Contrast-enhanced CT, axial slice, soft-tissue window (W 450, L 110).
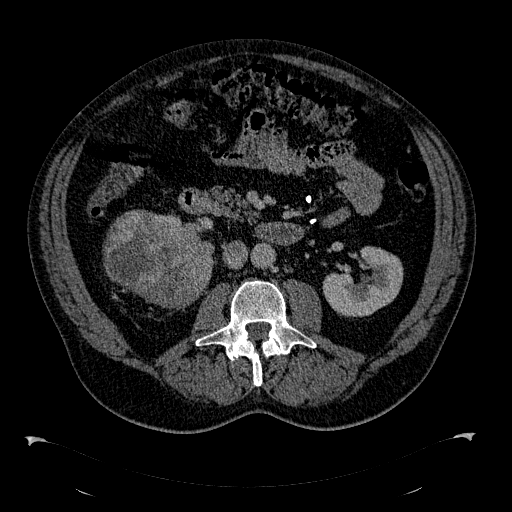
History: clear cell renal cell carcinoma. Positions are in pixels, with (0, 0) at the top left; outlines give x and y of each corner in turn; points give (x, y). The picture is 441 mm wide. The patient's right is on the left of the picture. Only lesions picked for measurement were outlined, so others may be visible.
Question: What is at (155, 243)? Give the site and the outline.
Answer: Mass in the right kidney, 98 × 71 mm, averaging 60 HU; <outline>136 209 155 213 195 232 202 240 213 245 214 251 211 255 210 277 196 300 186 306 177 308 158 305 115 282 106 274 102 260 102 245 106 232 121 214</outline>.